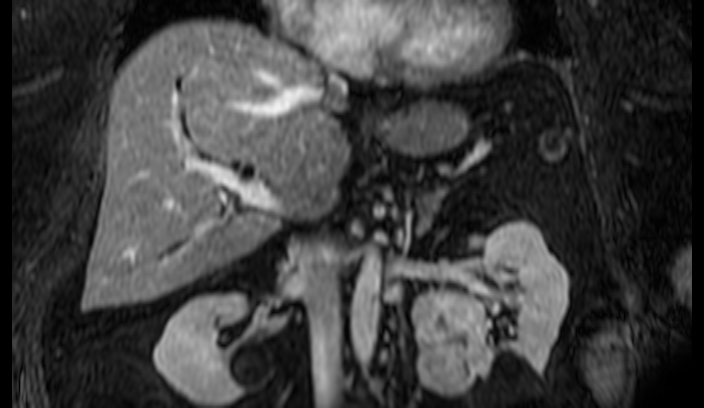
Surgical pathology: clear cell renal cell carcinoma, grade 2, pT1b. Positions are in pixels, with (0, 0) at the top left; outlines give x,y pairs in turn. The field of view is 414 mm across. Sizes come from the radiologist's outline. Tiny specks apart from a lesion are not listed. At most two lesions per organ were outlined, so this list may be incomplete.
Lesion in the left adrenal gland: 18 × 12 mm; outline (414,189,428,189,426,192,428,195,434,197,435,205,429,216,420,215,413,195,417,192). Left renal mass: 68 mm in long axis; outline (433,286,457,288,480,302,480,307,472,312,480,322,476,340,483,355,472,386,456,399,447,399,422,386,417,371,418,340,413,323,413,307,419,293).
Coronal reformat of a post-contrast fat-suppressed T1-weighted MRI.